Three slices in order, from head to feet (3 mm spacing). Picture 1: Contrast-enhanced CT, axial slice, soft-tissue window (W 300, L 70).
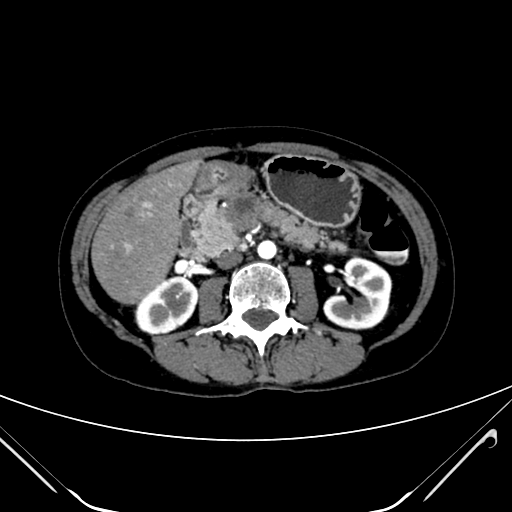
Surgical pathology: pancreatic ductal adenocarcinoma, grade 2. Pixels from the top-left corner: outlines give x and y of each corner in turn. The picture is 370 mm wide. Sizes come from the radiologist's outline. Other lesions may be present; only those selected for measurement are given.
- Mass in the head of the pancreas: 3.0 × 2.6 cm, mean 50 HU; <outline>242 193 249 193 256 196 262 202 263 212 255 226 248 229 240 230 234 228 227 222 225 217 225 207 232 196</outline>
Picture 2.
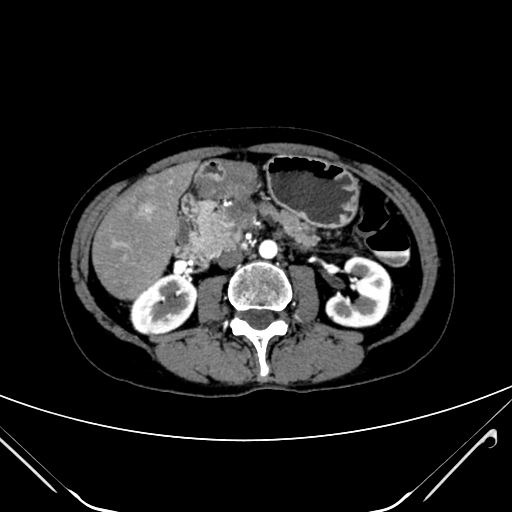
- Mass in the head of the pancreas: 2.2 × 1.9 cm, mean 50 HU; <outline>236 199 248 199 254 205 254 216 248 223 235 223 225 214 225 209</outline>
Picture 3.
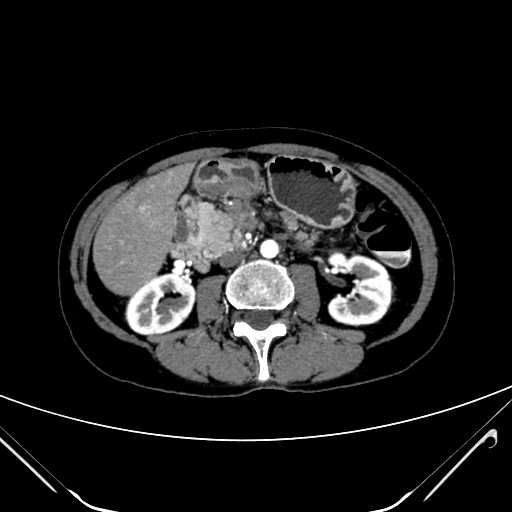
- Outer part of the mass in the head of the pancreas: 1.3 × 1.0 cm; <outline>245 200 250 203 251 208 247 212 239 212 234 207 234 202</outline>